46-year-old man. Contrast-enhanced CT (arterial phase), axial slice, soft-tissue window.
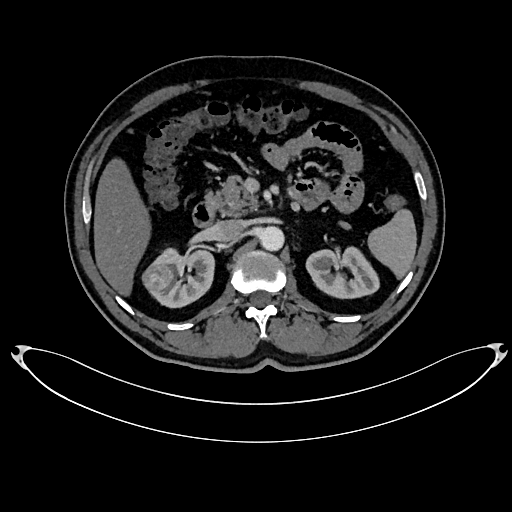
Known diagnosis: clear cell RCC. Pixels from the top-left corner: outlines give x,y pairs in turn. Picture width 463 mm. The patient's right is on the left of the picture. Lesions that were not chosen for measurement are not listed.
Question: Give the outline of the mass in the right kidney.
Answer: Outline (154,265,165,266,172,275,170,282,166,287,159,292,154,292,149,290,142,279,145,269), 28 mm in long axis.